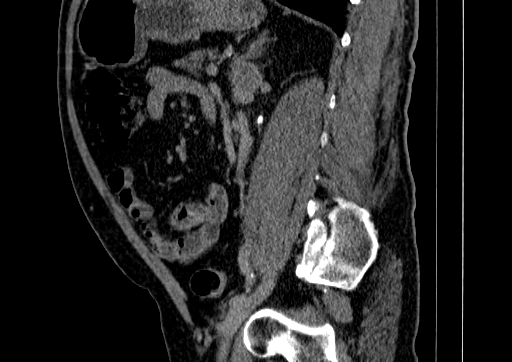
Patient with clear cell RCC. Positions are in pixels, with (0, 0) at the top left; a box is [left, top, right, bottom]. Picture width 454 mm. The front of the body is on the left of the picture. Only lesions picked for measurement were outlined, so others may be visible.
[{"finding": "retroperitoneal lymph node", "details": "30 mm in short axis, averaging 45 HU", "box": "[230, 59, 262, 92]"}, {"finding": "lesion in the left adrenal gland", "details": "22 mm in long axis, about 20 HU", "box": "[240, 44, 262, 58]"}]
Sagittal reformat of a contrast-enhanced CT, soft-tissue window (W 400, L 90).